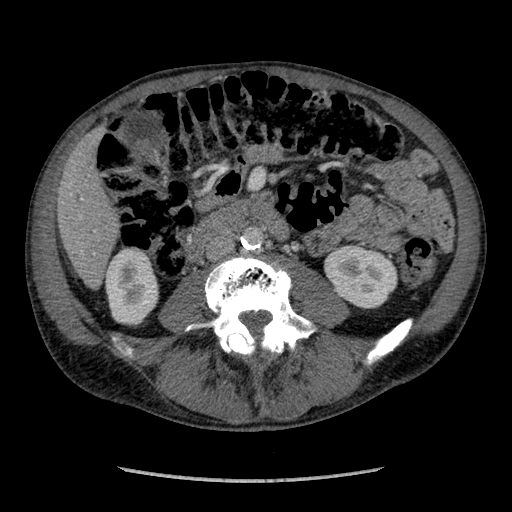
Contrast-enhanced CT (venous phase), axial slice, soft-tissue window.
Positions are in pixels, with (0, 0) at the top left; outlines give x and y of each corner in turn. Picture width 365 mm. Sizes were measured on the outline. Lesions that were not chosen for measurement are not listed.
The picture shows a tumor in the head of the pancreas, 2.4 cm in long axis; <outline>243 199 247 203 251 213 249 222 240 228 230 227 220 219 219 211 224 205</outline>.
Pathology of the tumor in the head of the pancreas: ductal adenocarcinoma of the pancreas.